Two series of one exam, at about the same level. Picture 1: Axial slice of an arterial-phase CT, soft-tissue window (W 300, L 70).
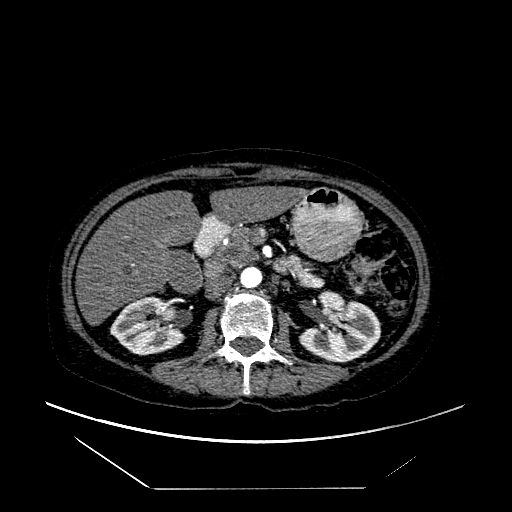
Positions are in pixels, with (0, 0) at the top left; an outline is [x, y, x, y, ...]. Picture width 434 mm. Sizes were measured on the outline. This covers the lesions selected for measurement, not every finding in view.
- Mass in the pancreas: 3.5 × 3.1 cm, mean 55 HU; outline [240, 228, 244, 228, 246, 229, 250, 243, 257, 255, 247, 263, 239, 267, 235, 267, 220, 259, 218, 252, 223, 245, 229, 243, 234, 231]
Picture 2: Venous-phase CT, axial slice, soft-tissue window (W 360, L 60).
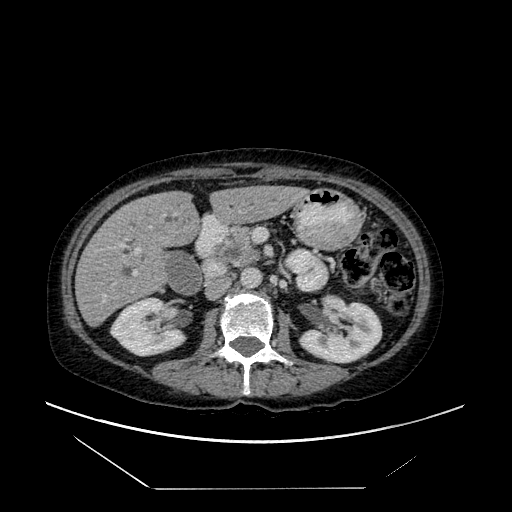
- Mass in the pancreas: 3.5 × 3.3 cm, about 70 HU; outline [238, 227, 243, 227, 246, 228, 250, 238, 249, 242, 252, 246, 257, 251, 256, 258, 245, 265, 235, 265, 229, 262, 221, 259, 217, 252, 217, 249, 219, 244, 222, 243, 232, 229]
Mean attenuation of the mass in the pancreas: 55 HU on picture 1 (arterial phase) and 70 HU on picture 2 (venous phase).